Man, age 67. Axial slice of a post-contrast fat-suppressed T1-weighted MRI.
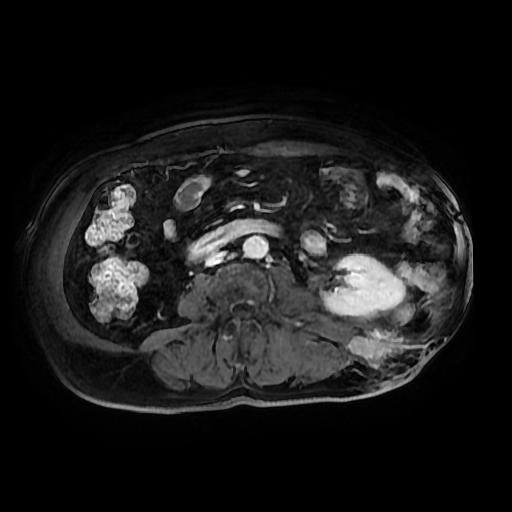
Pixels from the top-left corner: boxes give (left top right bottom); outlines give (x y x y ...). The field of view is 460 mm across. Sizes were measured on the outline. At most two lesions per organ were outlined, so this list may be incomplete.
| Finding | Details | Position |
|---|---|---|
| Outer part of the mass in the left kidney (part 1 of 2) | 14 × 8 mm | box (343 293 354 305) |
| Outer part of the mass in the left kidney (part 2 of 2) | 20 × 12 mm | outline (352 272 363 276 365 283 362 286 354 286 345 283 344 277) |
| Mass in the posterior abdominal wall | 40 mm in long axis | outline (359 336 376 341 392 343 393 348 390 352 381 356 379 366 376 369 369 365 362 356 351 352 349 344 352 338) |